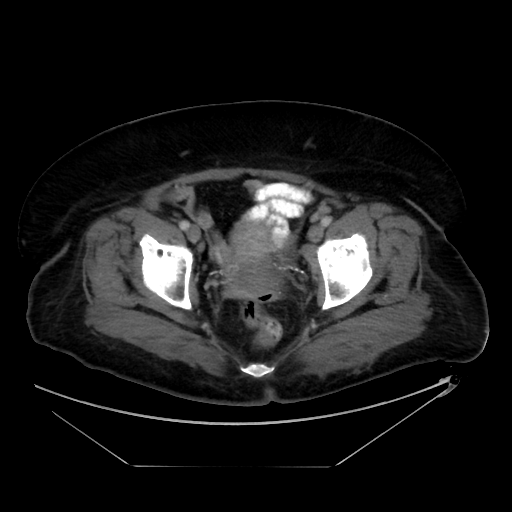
Picture 1: Axial slice of a contrast-enhanced CT, soft-tissue window (W 450, L 110).
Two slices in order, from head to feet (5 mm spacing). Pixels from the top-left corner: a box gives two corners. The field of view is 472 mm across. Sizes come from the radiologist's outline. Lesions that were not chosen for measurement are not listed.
Outer part of the pelvic lymph node: 12 × 6 mm; box x1=310 y1=261 x2=317 y2=272.
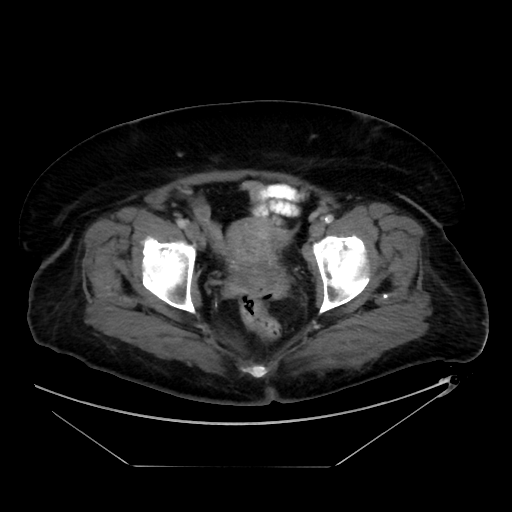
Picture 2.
Region outlined for the tumor in the uterus: 27 × 25 mm, mean 95 HU; box x1=237 y1=229 x2=264 y2=257.
Pathology of the tumor in the uterus: endometrioid adenocarcinoma of the endometrium.